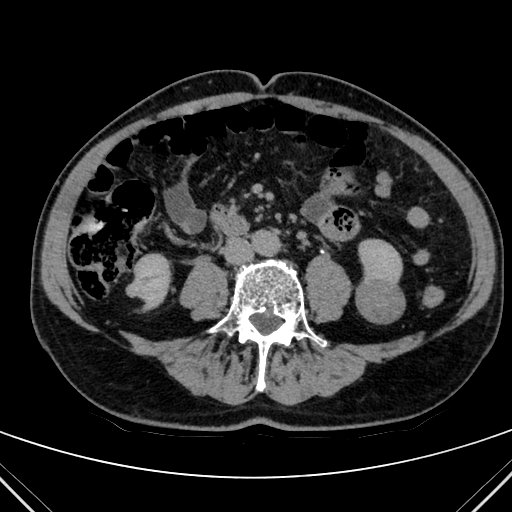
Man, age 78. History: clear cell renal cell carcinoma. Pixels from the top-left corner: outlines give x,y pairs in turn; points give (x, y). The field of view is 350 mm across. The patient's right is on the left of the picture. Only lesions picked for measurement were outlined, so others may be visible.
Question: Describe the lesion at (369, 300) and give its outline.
Answer: Left renal mass, 36 × 32 mm; outline (372,278,386,278,394,281,404,295,405,306,403,312,397,320,388,323,381,324,368,321,361,315,356,307,355,292,357,285,362,281).
Contrast-enhanced CT (delayed phase), axial slice, soft-tissue window.